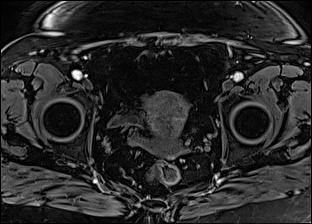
Picture 1: Post-contrast fat-suppressed T1-weighted MRI, axial slice.
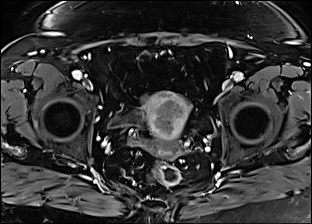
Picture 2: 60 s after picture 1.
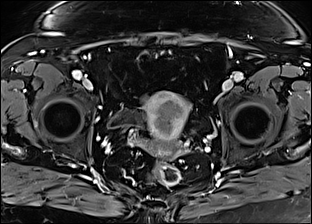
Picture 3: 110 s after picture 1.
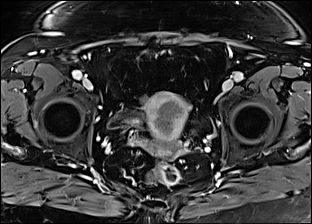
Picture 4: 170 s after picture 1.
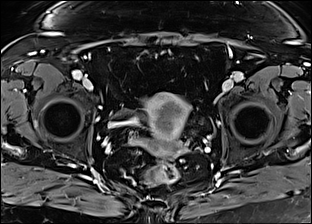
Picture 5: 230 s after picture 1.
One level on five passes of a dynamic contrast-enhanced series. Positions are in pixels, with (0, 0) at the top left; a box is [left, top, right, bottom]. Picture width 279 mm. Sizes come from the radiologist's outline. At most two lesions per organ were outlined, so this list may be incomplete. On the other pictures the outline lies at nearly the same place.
- Uterine tumor: 35 × 25 mm; box [154, 99, 185, 137]
Compared with picture 1, the uterine tumor has a signal of 1.7× on picture 2, 1.8× on picture 3, 1.7× on picture 4 and 1.8× on picture 5.
Tissue diagnosis of the uterine tumor: endometrioid endometrial carcinoma.